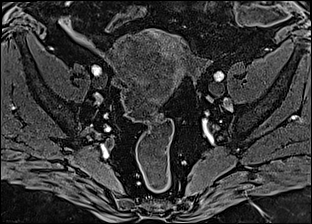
Picture 1: Axial slice of a post-contrast fat-suppressed T1-weighted MRI.
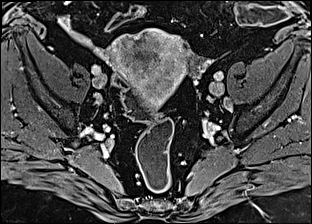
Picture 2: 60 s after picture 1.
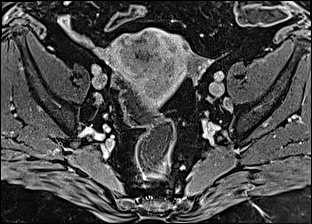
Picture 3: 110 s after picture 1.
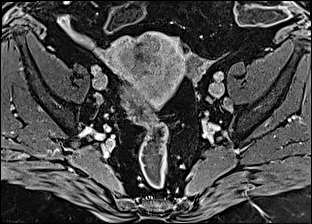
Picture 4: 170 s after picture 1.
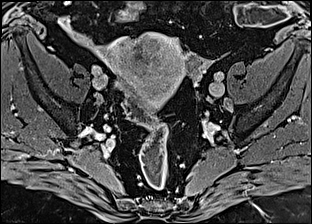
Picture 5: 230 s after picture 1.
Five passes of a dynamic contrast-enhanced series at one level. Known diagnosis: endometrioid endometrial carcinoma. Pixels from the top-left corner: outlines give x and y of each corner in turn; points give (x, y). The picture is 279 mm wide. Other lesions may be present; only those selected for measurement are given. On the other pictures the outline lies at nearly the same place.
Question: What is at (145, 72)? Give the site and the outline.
Answer: Tumor-bearing uterus, 7.5 × 6.4 cm; <outline>144 32 157 32 175 38 180 44 185 61 185 73 172 96 156 112 150 112 138 104 105 63 107 47 121 37 127 36 133 39</outline>.
Compared with picture 1, the tumor-bearing uterus has a signal of 1.7× on picture 2, 1.8× on picture 3, 1.8× on picture 4 and 1.8× on picture 5.